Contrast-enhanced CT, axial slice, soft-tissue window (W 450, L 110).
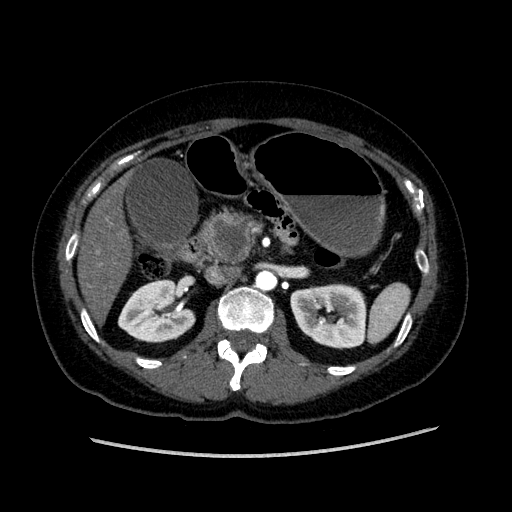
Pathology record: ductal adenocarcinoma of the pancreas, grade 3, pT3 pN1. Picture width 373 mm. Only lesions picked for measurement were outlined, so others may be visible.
The picture shows a mass in the head of the pancreas, 31 mm in long axis, about 40 HU.